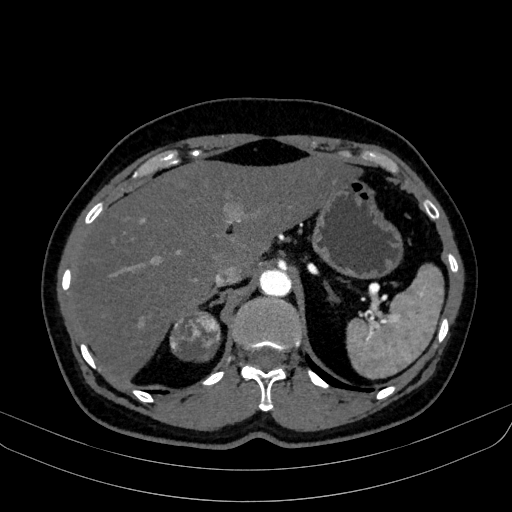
Picture 1: Axial slice of an arterial-phase CT, soft-tissue window (W 400, L 90).
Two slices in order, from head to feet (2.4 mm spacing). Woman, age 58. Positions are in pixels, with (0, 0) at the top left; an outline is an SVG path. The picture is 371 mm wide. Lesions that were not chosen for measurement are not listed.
- Right renal mass: 40 mm in long axis, averaging 55 HU; outline M194 311H202L211 314L218 323L220 330V340L215 352L209 360L202 362L179 359L172 352L169 342L171 331L177 321L184 315Z
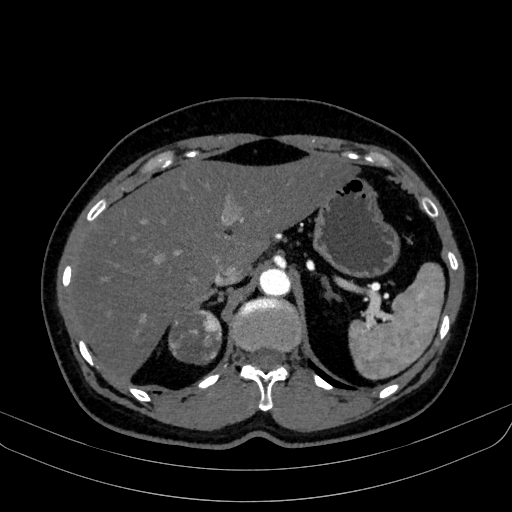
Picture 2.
- Right renal mass: 43 mm in long axis, about 50 HU; outline M196 309L211 311L221 329V341L217 353L210 362L204 364L181 361L172 355L169 348V335L173 324L185 313Z
Tissue diagnosis of the right renal mass: renal cell carcinoma of the clear cell type.